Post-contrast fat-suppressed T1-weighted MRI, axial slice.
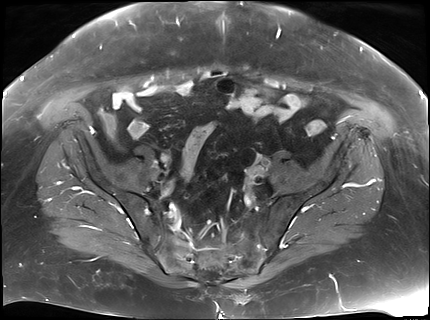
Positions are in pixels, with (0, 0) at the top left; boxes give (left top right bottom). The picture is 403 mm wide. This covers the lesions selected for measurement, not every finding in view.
- Region outlined as a left pelvic lymph node: box (240 147 256 167)